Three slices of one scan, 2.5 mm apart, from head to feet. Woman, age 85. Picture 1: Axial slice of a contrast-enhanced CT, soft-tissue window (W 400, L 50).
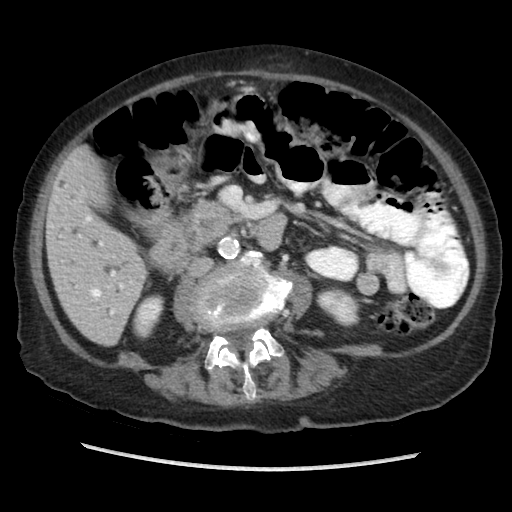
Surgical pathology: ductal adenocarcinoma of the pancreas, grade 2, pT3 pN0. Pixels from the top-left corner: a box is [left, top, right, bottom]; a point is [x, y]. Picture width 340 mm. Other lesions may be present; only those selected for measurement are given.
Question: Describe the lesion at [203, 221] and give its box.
Answer: Tumor in the head of the pancreas, 1.1 × 0.8 cm; box [201, 218, 216, 228].
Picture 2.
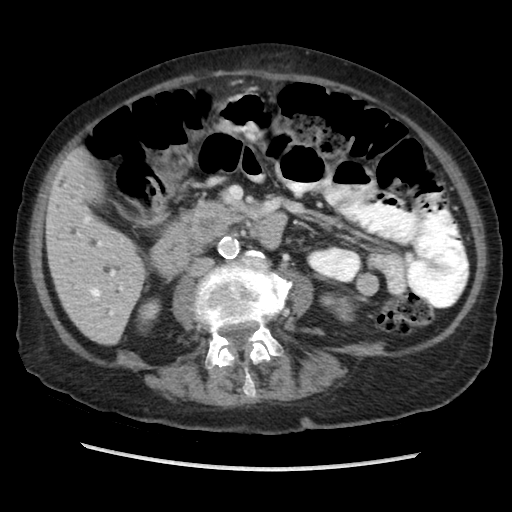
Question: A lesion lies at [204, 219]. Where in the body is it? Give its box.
Answer: Tumor in the head of the pancreas, 1.2 × 1.0 cm; box [201, 216, 217, 229].
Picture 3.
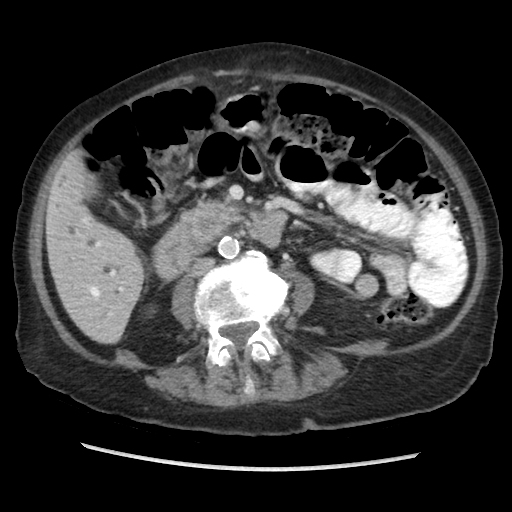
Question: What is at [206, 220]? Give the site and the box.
Answer: Tumor in the head of the pancreas, 1.1 cm in long axis; box [201, 218, 215, 233].